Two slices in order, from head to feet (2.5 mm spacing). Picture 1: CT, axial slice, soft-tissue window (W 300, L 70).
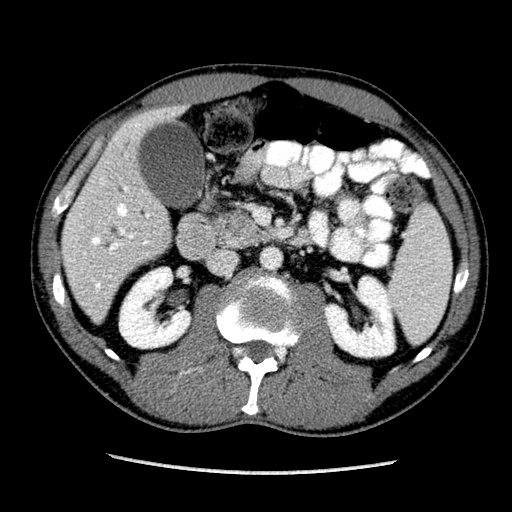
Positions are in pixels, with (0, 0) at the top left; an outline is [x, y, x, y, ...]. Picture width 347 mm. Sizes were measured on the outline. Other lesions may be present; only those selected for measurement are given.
A tumor in the pancreas is seen (27 × 18 mm); outline [236, 211, 245, 213, 251, 221, 251, 226, 250, 230, 243, 235, 237, 237, 222, 237, 215, 233, 213, 227, 213, 221, 216, 216, 224, 213].
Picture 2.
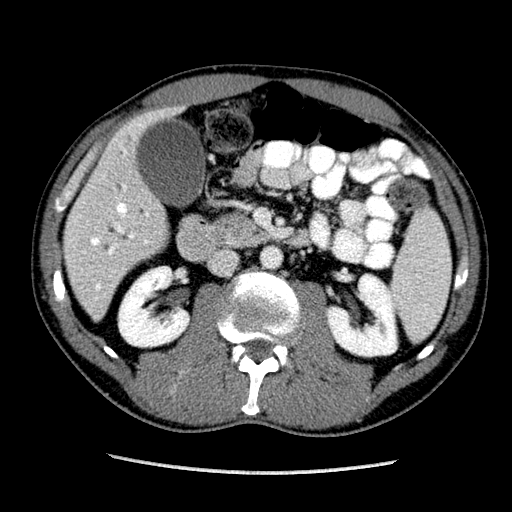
Tumor in the pancreas: 26 × 16 mm; outline [239, 213, 244, 214, 248, 216, 250, 220, 251, 226, 248, 232, 237, 237, 221, 236, 217, 234, 214, 228, 215, 222, 216, 220, 226, 215].